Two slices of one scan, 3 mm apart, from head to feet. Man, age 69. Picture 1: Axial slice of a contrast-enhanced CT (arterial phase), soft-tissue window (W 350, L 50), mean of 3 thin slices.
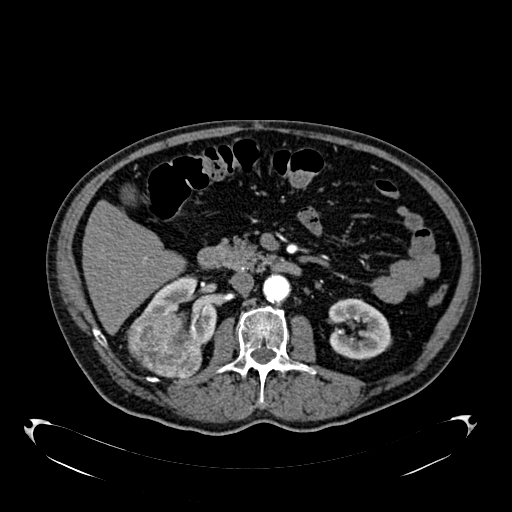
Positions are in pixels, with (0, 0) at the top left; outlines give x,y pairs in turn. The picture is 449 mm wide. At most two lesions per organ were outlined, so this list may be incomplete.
The picture shows a right renal mass, 7.2 × 5.4 cm, averaging 70 HU; outline (160,312,175,313,181,318,185,329,192,334,199,347,201,362,198,369,187,376,162,376,143,367,135,360,128,347,127,334,130,324,145,314).
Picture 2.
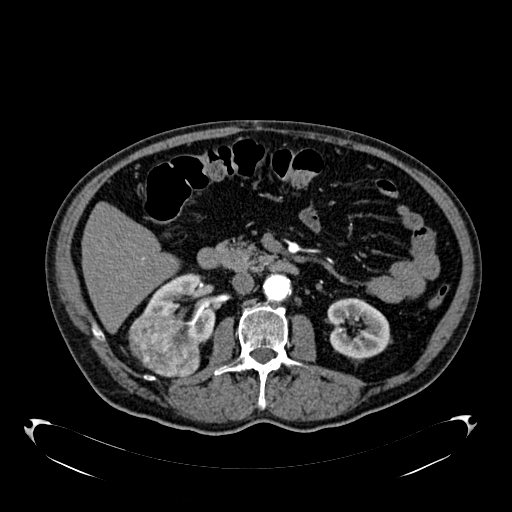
Right renal mass: 6.9 cm in long axis, mean 75 HU; outline (151,314,168,314,179,318,197,347,199,358,196,369,185,375,171,376,145,367,129,346,128,333,134,320).